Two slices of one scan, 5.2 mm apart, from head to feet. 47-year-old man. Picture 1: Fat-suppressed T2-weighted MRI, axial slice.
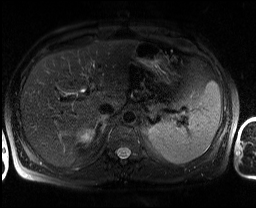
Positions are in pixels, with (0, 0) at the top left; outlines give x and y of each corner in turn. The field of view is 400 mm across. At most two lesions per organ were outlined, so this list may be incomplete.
FINDINGS: The outer part of the right renal mass is seen (30 × 23 mm); <outline>88 127 93 129 94 134 90 140 80 141 77 139 76 133 78 129</outline>.
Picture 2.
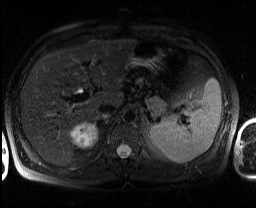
FINDINGS: Right renal mass: 49 mm in long axis; <outline>80 122 88 122 94 124 97 130 96 143 91 147 80 148 71 145 68 138 68 132 71 127</outline>.
IMPRESSION: Pathology of the right renal mass: renal cell carcinoma of the clear cell type.